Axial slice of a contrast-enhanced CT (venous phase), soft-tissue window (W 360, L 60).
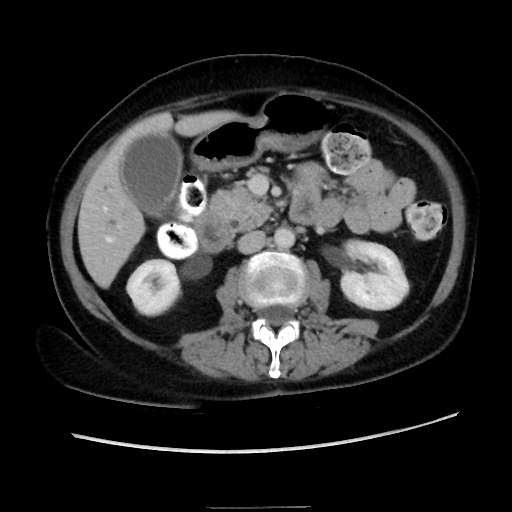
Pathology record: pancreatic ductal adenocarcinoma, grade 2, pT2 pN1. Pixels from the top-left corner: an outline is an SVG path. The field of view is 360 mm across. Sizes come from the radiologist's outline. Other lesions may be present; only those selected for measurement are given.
- Mass in the head of the pancreas: 4.5 × 2.6 cm, averaging 95 HU; outline M243 187L256 200L272 210L258 225L247 228L236 219L210 211L209 200L211 195L219 190Z